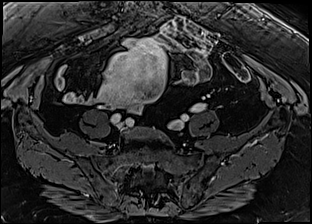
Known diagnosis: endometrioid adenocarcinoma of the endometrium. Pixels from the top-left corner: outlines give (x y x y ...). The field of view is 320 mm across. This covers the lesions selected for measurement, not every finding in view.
FINDINGS: The picture shows the uterus, 8.8 cm in long axis; outline (143 37 150 37 161 44 167 56 167 72 163 90 156 101 120 106 96 101 103 80 102 72 111 55 129 50 133 42).
Axial slice of a post-contrast fat-suppressed T1-weighted MRI.